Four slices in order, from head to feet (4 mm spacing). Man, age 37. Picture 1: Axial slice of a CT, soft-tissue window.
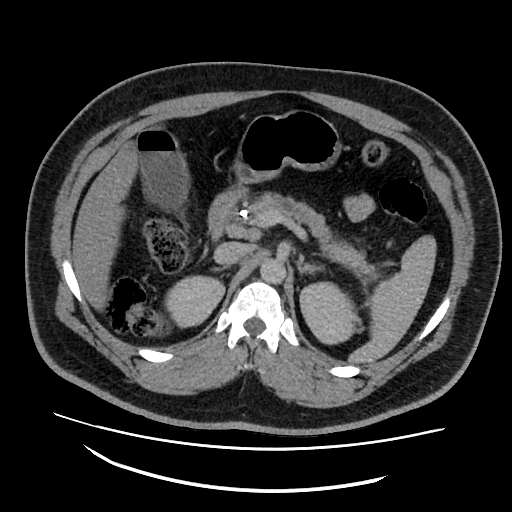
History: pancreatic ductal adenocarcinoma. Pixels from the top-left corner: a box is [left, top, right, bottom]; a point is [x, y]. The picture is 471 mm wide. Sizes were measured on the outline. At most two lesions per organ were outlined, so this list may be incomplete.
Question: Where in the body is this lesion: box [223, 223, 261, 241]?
Answer: Retroperitoneal lymph node, 36 × 16 mm.
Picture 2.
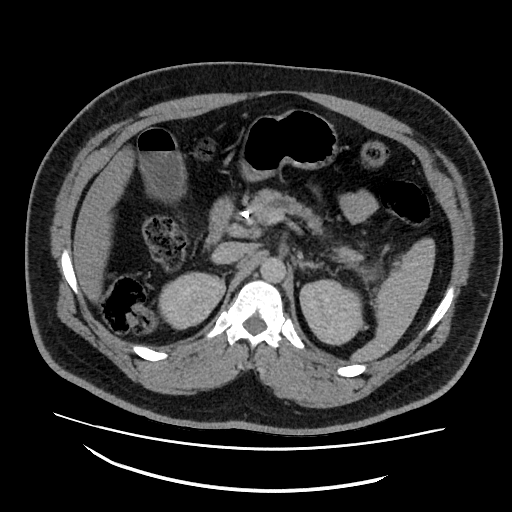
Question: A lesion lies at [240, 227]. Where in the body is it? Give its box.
Answer: Retroperitoneal lymph node, 15 mm in short axis; box [229, 222, 263, 240].
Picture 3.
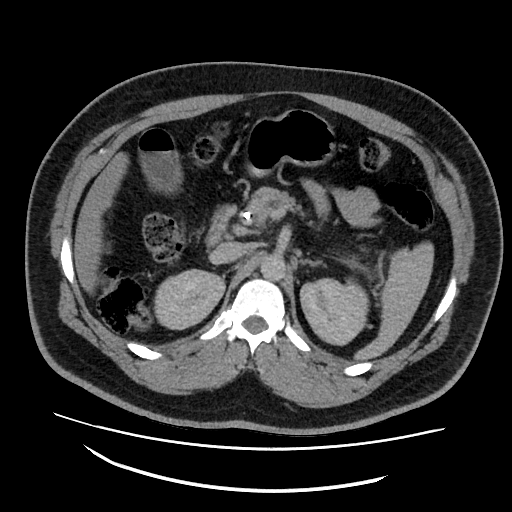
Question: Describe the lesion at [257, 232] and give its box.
Answer: Retroperitoneal lymph node, 27 × 11 mm; box [233, 224, 261, 236].
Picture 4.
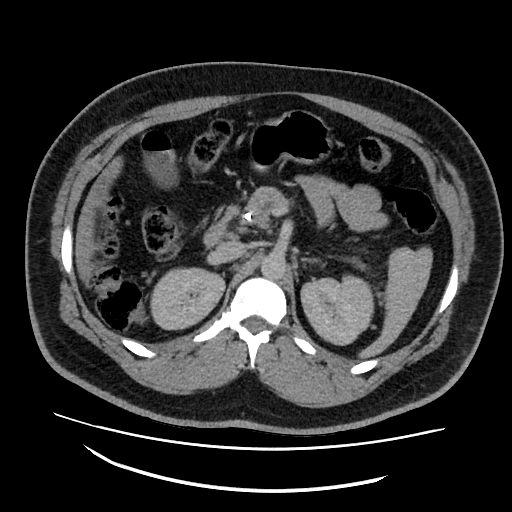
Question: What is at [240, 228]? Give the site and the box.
Answer: Outer part of the retroperitoneal lymph node, 6 mm in short axis; box [238, 226, 257, 233].